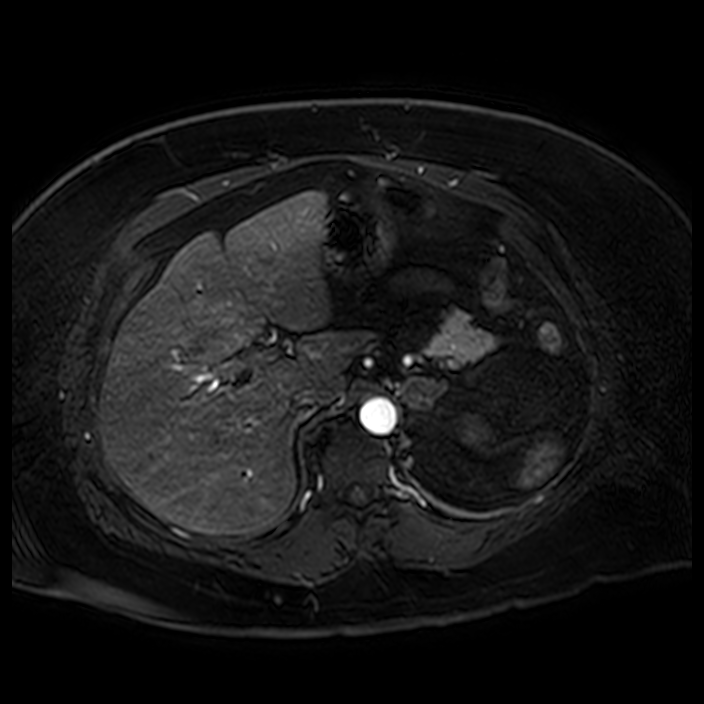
Picture 1: Post-contrast fat-suppressed T1-weighted MRI, axial slice.
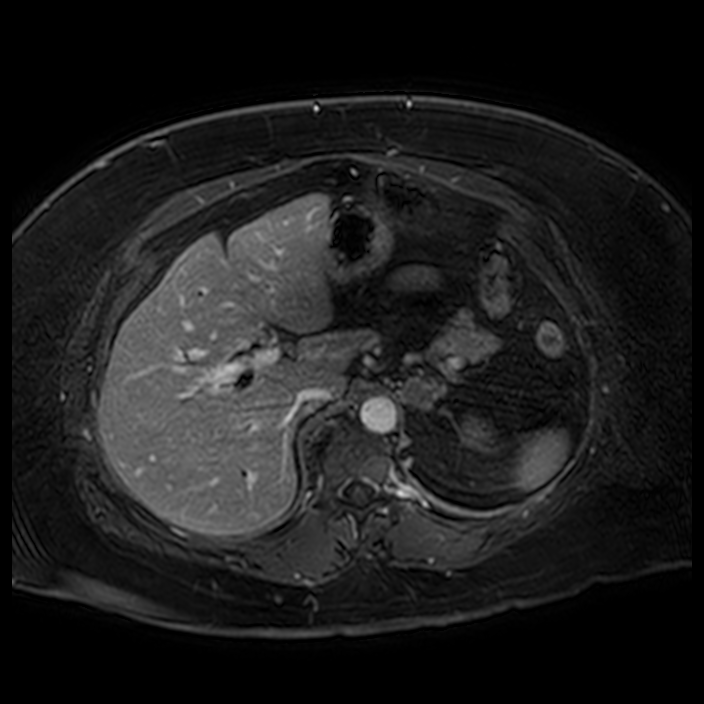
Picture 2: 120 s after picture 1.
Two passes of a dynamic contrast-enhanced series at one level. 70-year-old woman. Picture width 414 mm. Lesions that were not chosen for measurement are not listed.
The picture shows a lesion in the left adrenal gland, 2.0 × 1.7 cm.
Compared with picture 1, the lesion in the left adrenal gland has a signal of 1.1× on picture 2.